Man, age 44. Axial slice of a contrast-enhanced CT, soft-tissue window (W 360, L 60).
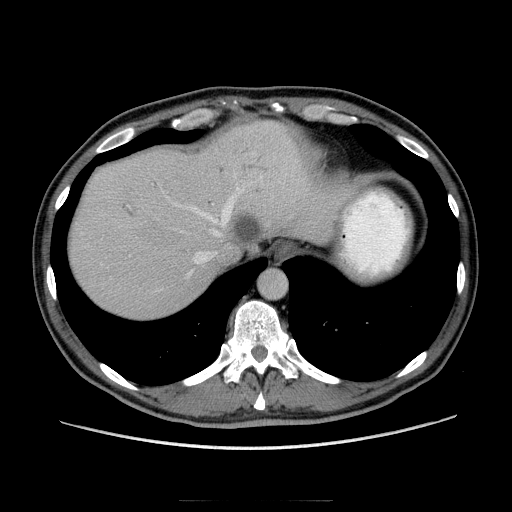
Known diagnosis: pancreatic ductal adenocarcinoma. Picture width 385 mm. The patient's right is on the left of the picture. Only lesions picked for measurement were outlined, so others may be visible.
- Hepatic lesion: 24 mm in long axis, averaging 20 HU